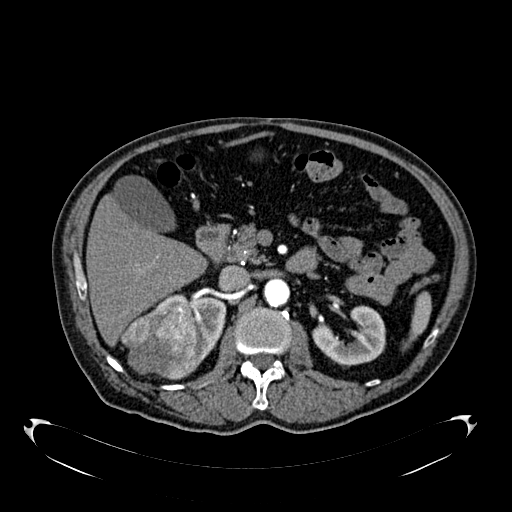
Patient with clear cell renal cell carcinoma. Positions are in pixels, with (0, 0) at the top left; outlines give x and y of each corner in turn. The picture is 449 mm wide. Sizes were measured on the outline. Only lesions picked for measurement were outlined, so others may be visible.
Selected for measurement:
- Mass in the right kidney: 71 × 61 mm; <outline>167 310 190 314 194 321 198 351 197 364 192 372 174 379 139 372 131 368 122 336 134 320</outline>
Arterial-phase CT, axial slice, soft-tissue window, mean of 3 thin slices.